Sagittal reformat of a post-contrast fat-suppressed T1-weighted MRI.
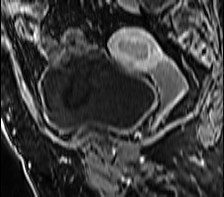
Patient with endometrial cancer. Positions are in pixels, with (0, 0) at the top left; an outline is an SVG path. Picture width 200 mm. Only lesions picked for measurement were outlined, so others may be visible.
FINDINGS: The uterus (wall and tumor together) is seen (55 × 40 mm); outline M121 27H140L167 59L157 63L150 71L132 73L110 52L109 40Z.